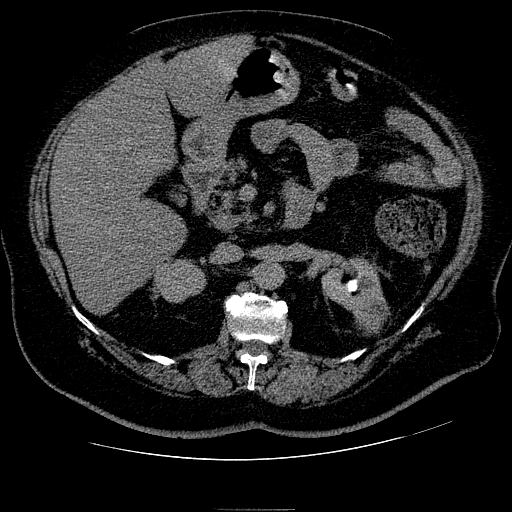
TECHNIQUE: Axial slice of a delayed-phase CT, soft-tissue window.
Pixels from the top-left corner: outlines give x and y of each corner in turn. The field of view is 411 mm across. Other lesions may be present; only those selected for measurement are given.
FINDINGS:
1. The picture shows a right renal mass, 43 × 35 mm; <outline>165 261 186 261 196 265 203 271 206 284 201 292 189 296 179 303 172 303 157 290 154 283 154 273 158 265</outline>.
2. The picture shows a mass in the left kidney, 54 × 26 mm; <outline>366 269 377 274 378 289 387 308 380 331 370 335 361 331 356 321 358 294 356 278 359 271</outline>.
IMPRESSION: Tissue diagnosis of the right renal mass: clear cell RCC.